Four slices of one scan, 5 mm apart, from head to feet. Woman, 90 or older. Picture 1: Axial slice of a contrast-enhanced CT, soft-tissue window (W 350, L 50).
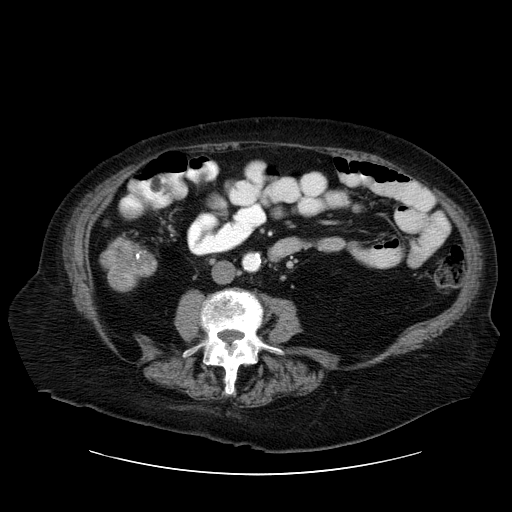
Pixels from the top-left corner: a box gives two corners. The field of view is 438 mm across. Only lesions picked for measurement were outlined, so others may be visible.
FINDINGS: A right renal mass is seen (51 × 49 mm, mean 60 HU); box x1=99 y1=235 x2=157 y2=292.
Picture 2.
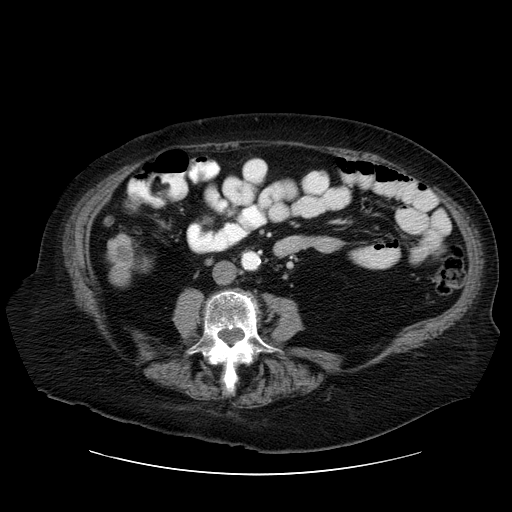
FINDINGS: A right renal mass is seen (49 mm in long axis, about 30 HU); box x1=106 y1=234 x2=153 y2=290.
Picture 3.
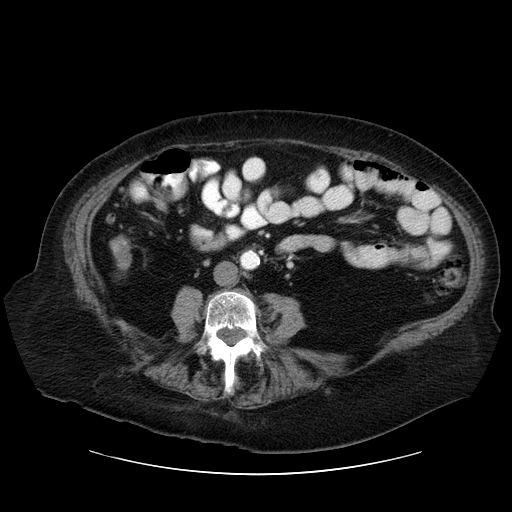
FINDINGS: The picture shows the outer part of the right renal mass, 45 × 23 mm; box x1=108 y1=233 x2=134 y2=285.
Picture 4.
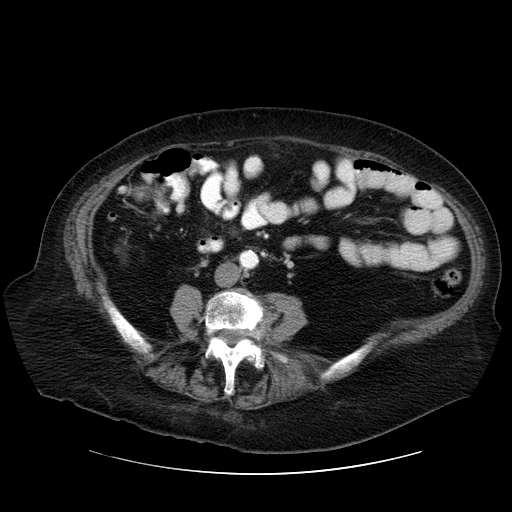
FINDINGS: Edge of the right renal mass: 26 × 15 mm; box x1=113 y1=237 x2=129 y2=266.
IMPRESSION: Pathology of the right renal mass: renal cell carcinoma of the clear cell type.